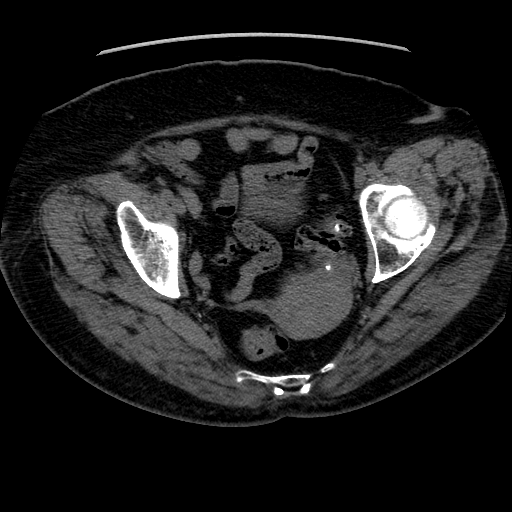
Picture 1: Axial slice of a CT, soft-tissue window.
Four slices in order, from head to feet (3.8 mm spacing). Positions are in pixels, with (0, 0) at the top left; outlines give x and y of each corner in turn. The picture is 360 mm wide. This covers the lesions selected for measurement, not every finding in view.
- Tumor in the uterus: 4.0 × 3.6 cm; <outline>308 280 317 280 330 286 341 298 341 307 336 318 326 326 315 330 301 330 290 321 287 313 289 298 299 284</outline>
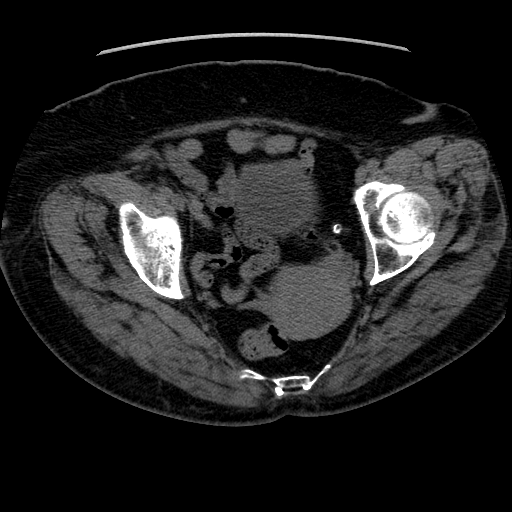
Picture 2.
- Tumor in the uterus: 4.2 × 4.0 cm; <outline>303 277 320 277 329 282 340 301 340 311 332 325 314 332 307 332 290 325 283 312 282 304 290 285</outline>
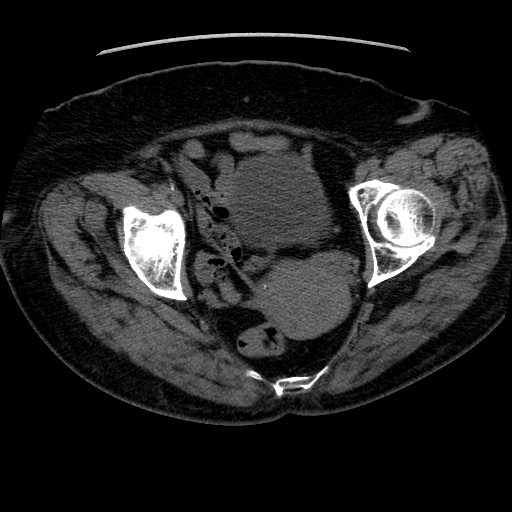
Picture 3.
- Tumor in the uterus: 4.4 × 4.0 cm; <outline>303 274 318 274 327 279 340 298 338 313 321 327 303 328 291 322 283 312 279 301 280 291 288 279</outline>
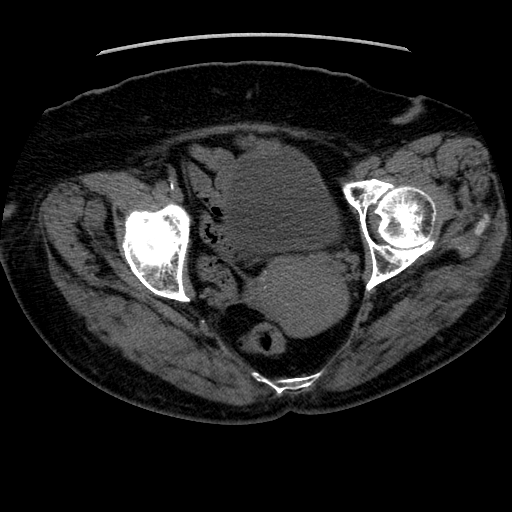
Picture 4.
- Tumor in the uterus: 4.4 cm in long axis; <outline>291 278 319 281 332 292 332 311 319 324 300 325 292 321 277 303 274 293 275 288</outline>
Pathology of the tumor in the uterus: endometrioid endometrial carcinoma.